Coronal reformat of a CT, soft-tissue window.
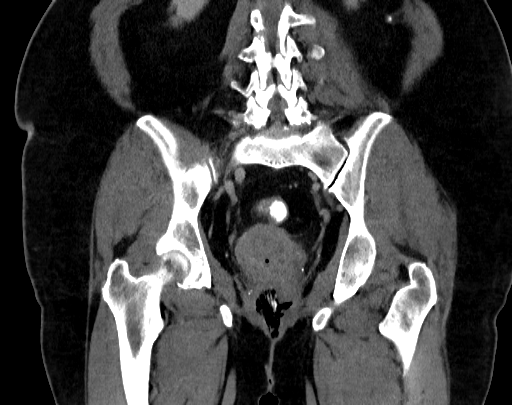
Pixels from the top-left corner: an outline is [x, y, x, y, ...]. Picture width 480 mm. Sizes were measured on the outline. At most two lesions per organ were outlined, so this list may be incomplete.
The picture shows the uterus with the tumor inside it, 71 × 53 mm; outline [253, 226, 279, 226, 302, 250, 302, 254, 307, 255, 305, 265, 301, 268, 304, 273, 300, 276, 248, 276, 238, 263, 234, 248, 237, 239].
Pathology of the tumor in the uterus: endometrioid adenocarcinoma of the endometrium.